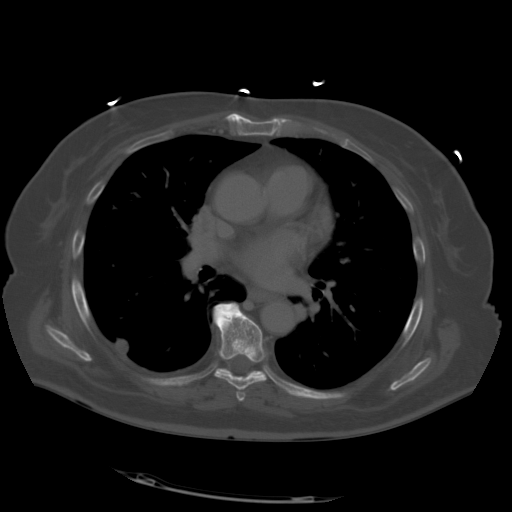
Picture 1: CT, axial slice, bone window, mean of 3 thin slices.
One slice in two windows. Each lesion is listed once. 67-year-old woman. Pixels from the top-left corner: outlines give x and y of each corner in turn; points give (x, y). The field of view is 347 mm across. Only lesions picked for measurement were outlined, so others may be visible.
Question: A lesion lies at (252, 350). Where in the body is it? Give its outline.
Answer: Spinal lesion, 10 × 7 mm; <outline>248 345 252 346 254 351 254 356 252 359 244 352 245 347</outline>.
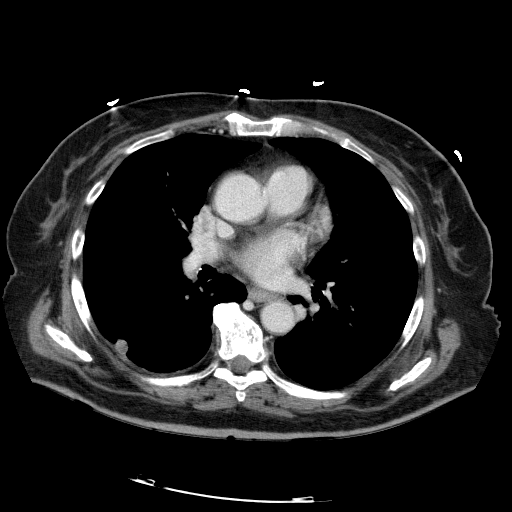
Picture 2: Contrast-enhanced CT, axial slice through the chest, soft-tissue window, mean of 3 thin slices.
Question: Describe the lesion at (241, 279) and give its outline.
Answer: Edge of the mediastinal lymph node, 2 mm in short axis; <outline>232 274 235 274 244 279 245 282 244 282 238 279</outline>.